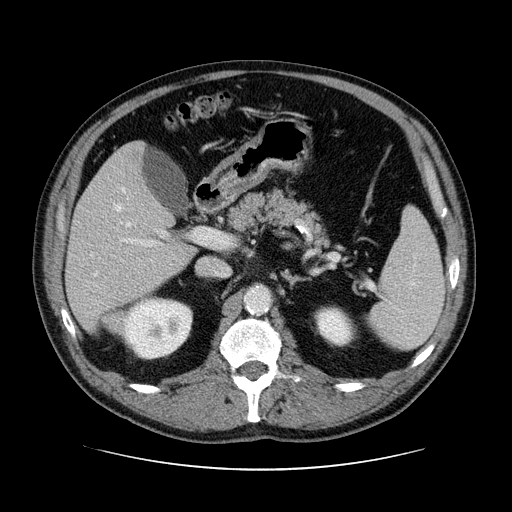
Picture 1: Contrast-enhanced CT, axial slice, soft-tissue window (W 350, L 50).
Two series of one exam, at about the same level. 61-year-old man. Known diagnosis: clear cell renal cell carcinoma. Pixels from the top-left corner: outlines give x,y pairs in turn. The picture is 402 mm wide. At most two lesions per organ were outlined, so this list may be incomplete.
- Right renal mass: 2.0 × 1.9 cm, mean 95 HU; outline (121,310,125,313,126,317,123,330,120,332,114,332,107,329,103,324,102,316,109,312)
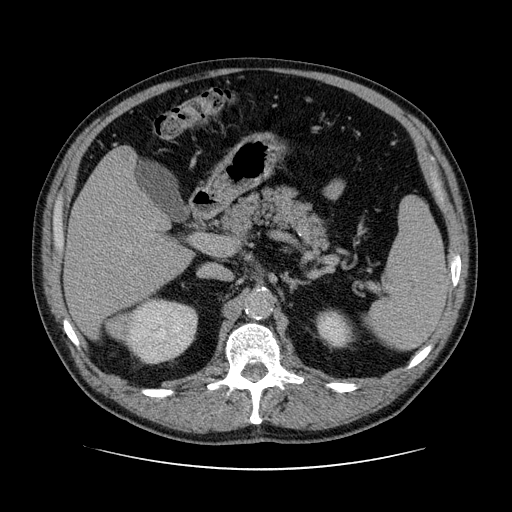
Picture 2: Axial slice of a contrast-enhanced CT (delayed phase), soft-tissue window (W 350, L 50).
- Right renal mass: 2.4 cm in long axis, mean 75 HU; outline (119,314,129,314,132,316,134,324,130,336,125,339,119,339,110,336,105,328,105,321,110,317)
The right renal mass measures 95 HU on picture 1 and 75 HU on picture 2 (delayed phase).